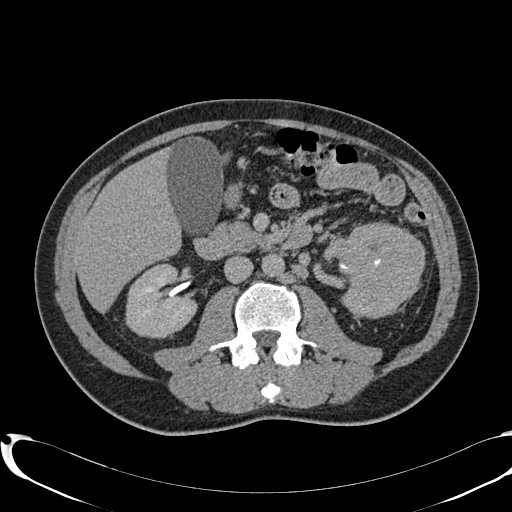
Picture 1: Axial slice of a contrast-enhanced CT (delayed phase), soft-tissue window (W 400, L 40), mean of 3 thin slices.
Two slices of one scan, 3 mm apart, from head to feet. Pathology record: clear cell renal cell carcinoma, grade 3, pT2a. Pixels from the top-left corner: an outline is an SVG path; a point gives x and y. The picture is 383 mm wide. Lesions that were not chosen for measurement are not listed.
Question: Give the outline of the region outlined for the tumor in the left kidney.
Answer: Outline M366 222L389 224L419 241L424 253V267L420 281L411 296L393 304H374L357 294L347 260L349 235L357 225Z, 6.7 × 6.0 cm.
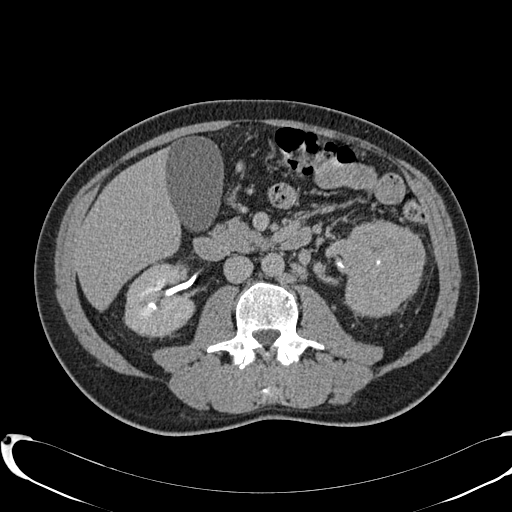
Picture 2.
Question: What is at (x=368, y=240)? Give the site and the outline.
Answer: Region outlined for the tumor in the left kidney, 6.5 cm in long axis; outline M382 221L396 225L418 237L425 250L423 272L415 291L394 304L376 305L364 302L355 292L345 263L344 249L348 236L356 227L367 222Z.